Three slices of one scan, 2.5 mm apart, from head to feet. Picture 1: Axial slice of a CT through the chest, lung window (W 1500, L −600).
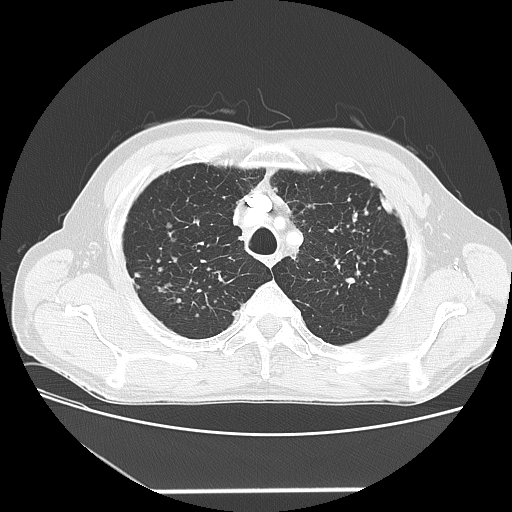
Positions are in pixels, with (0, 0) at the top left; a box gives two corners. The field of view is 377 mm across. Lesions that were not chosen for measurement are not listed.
Measured lesion: The edge of the metastasis in the right lung is seen (5 mm in long axis); box x1=135 y1=272 x2=139 y2=276.
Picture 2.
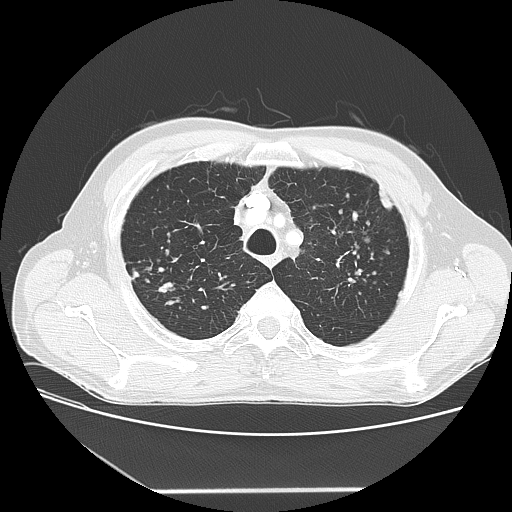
The outer part of the metastasis in the right lung is seen (7 × 5 mm); box x1=133 y1=268 x2=138 y2=277.
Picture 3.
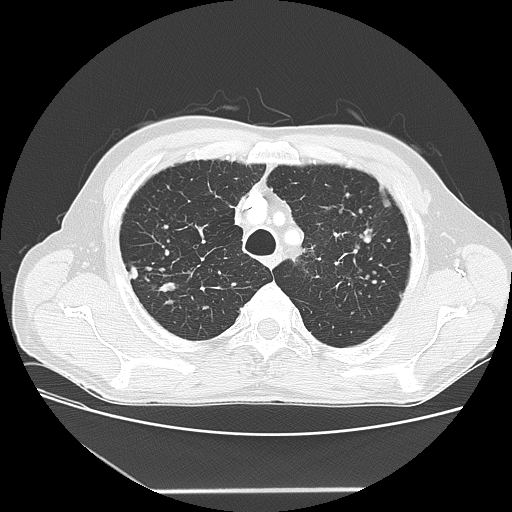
Metastasis in the right lung: 10 × 5 mm; box x1=131 y1=266 x2=137 y2=278.